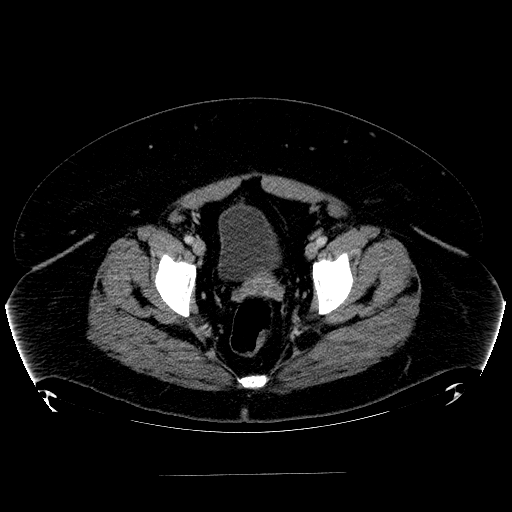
Picture 1: Contrast-enhanced CT, axial slice, soft-tissue window (W 300, L 70).
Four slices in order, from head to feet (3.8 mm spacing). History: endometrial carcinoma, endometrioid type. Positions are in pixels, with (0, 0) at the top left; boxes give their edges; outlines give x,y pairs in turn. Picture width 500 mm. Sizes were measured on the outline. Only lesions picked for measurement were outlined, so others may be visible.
Outer part of the right pelvic lymph node: 10 × 5 mm; box (left=197, top=256, right=202, bottom=265). The outlined region in the uterus is seen (31 × 19 mm, about 60 HU); outline (257,276,268,276,276,283,278,289,277,294,275,296,270,296,251,291,248,288,249,281).
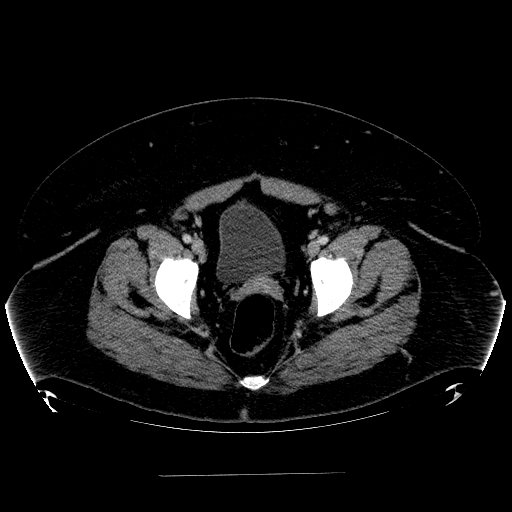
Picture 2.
Right pelvic lymph node: 8 mm in short axis, mean 65 HU; outline (203,248,205,249,206,257,205,262,202,263,199,262,198,256,199,252). The picture shows the outer part of the left pelvic lymph node, 5 mm in short axis; box (left=301, top=245, right=305, bottom=251).
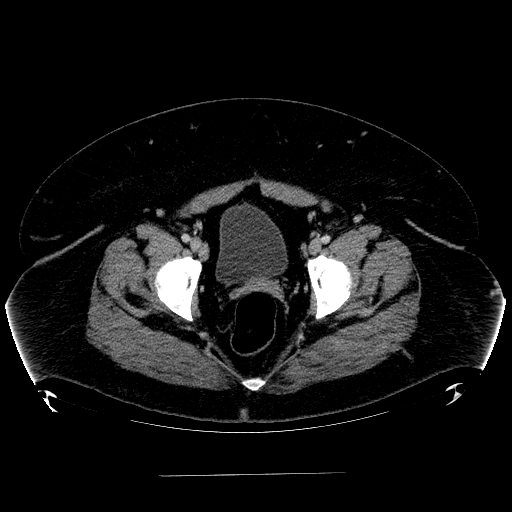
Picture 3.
The picture shows a right pelvic lymph node, 12 mm in short axis, averaging 75 HU; outline (205,241,209,248,209,254,207,260,202,260,198,256,198,251,201,243). The picture shows a left pelvic lymph node, 11 × 7 mm; box (left=300, top=242, right=306, bottom=252).
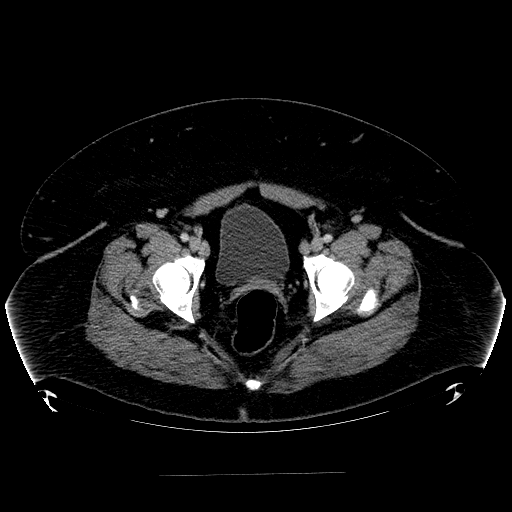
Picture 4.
A right pelvic lymph node is seen (12 mm in short axis, about 85 HU); outline (203,240,207,241,209,247,209,254,204,258,200,257,198,253,200,243). A left pelvic lymph node is seen (16 × 12 mm, mean 70 HU); outline (303,239,308,242,310,247,309,252,305,254,301,254,298,250,300,242).